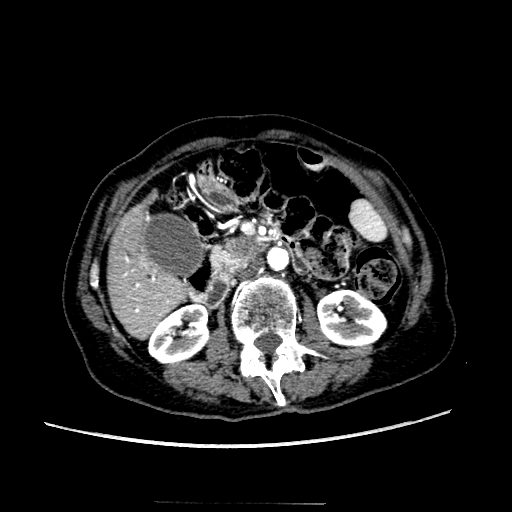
Picture 1: Contrast-enhanced CT, axial slice, soft-tissue window (W 300, L 70).
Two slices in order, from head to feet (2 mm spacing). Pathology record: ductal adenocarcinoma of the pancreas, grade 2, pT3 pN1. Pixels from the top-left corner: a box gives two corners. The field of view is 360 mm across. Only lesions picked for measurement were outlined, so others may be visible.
Mass in the pancreas: 2.1 × 1.5 cm, averaging 80 HU; box x1=226 y1=236 x2=255 y2=256.
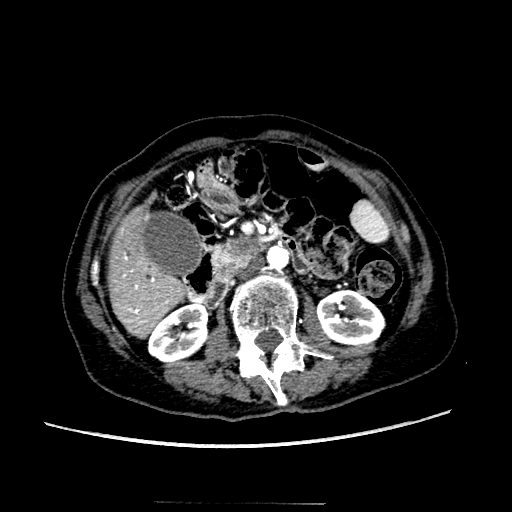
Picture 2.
Mass in the pancreas: 2.1 cm in long axis, averaging 70 HU; box x1=227 y1=237 x2=256 y2=254.